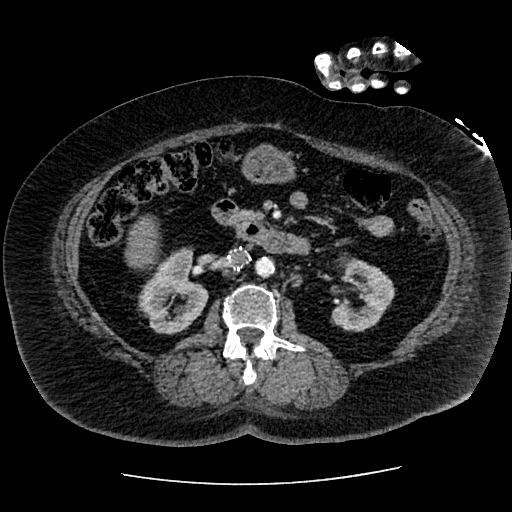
Picture 1: Contrast-enhanced CT, axial slice, soft-tissue window.
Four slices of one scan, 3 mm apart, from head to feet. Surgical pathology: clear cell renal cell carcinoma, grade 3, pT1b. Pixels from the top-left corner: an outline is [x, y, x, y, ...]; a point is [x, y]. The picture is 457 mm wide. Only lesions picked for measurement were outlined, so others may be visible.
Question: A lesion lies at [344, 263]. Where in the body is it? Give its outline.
Answer: Edge of the left renal mass, 16 × 11 mm; outline [342, 253, 350, 253, 350, 263, 345, 267, 338, 267, 336, 262].
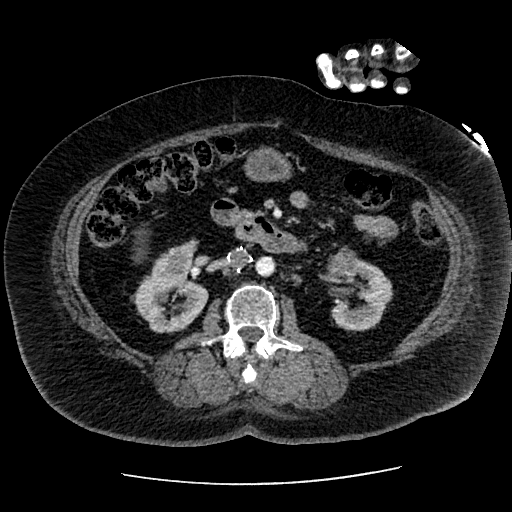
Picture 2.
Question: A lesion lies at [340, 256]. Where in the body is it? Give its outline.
Answer: Left renal mass, 33 × 26 mm; outline [346, 246, 352, 249, 356, 256, 356, 266, 353, 274, 336, 278, 327, 277, 326, 263, 328, 257].
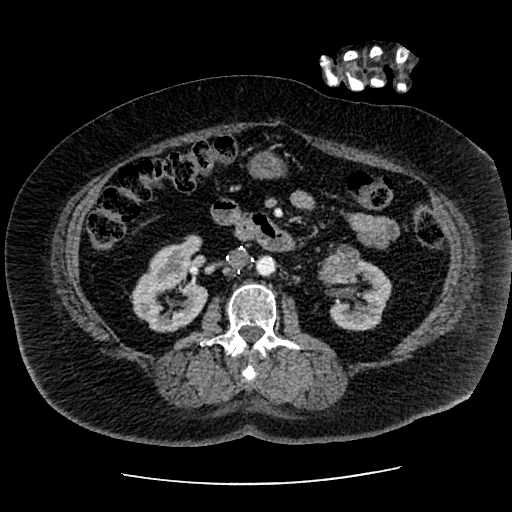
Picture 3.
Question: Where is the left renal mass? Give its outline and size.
Answer: Outline [341, 245, 347, 245, 353, 248, 358, 253, 359, 261, 352, 279, 348, 282, 333, 284, 323, 282, 319, 275, 322, 260], 41 mm in long axis.
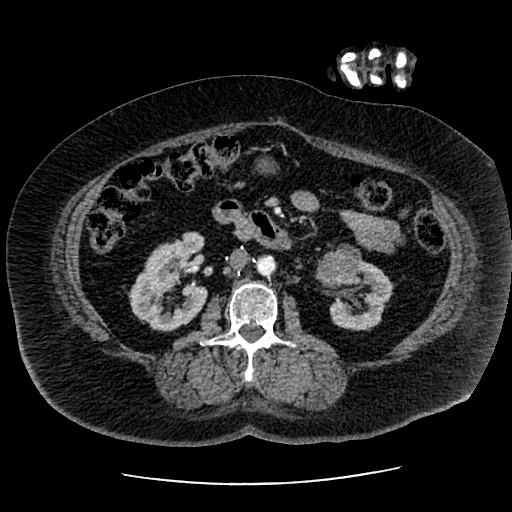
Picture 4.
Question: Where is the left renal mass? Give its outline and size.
Answer: Outline [342, 243, 357, 247, 362, 257, 361, 264, 350, 284, 334, 288, 322, 285, 315, 278, 314, 273, 322, 254], 47 × 35 mm.